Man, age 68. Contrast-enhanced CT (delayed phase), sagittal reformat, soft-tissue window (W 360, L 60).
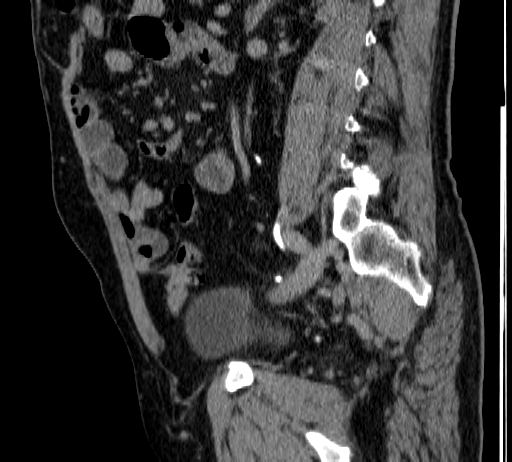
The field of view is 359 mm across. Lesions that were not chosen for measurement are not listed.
FINDINGS: The picture shows a lesion in the left adrenal gland, 19 × 11 mm.